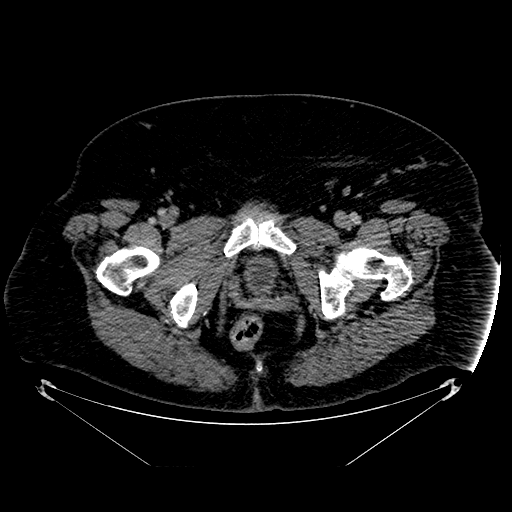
Picture 1: Contrast-enhanced CT, axial slice, soft-tissue window.
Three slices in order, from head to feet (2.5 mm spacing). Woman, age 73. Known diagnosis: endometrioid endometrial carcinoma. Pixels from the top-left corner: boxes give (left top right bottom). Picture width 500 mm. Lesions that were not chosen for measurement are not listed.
A left inguinal lymph node is seen (14 × 8 mm); box (325 179 337 189).
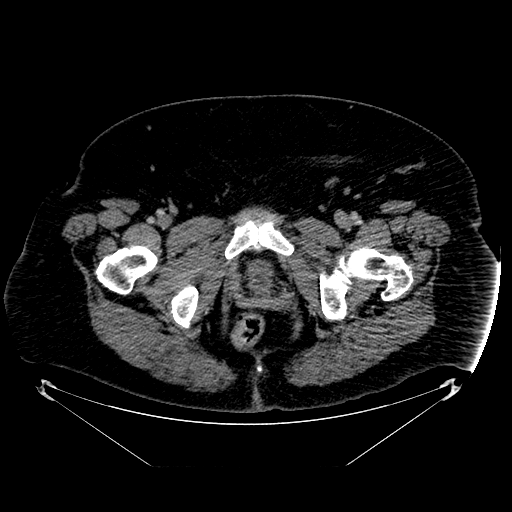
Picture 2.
A left inguinal lymph node is seen (16 × 10 mm); box (325 177 338 189).
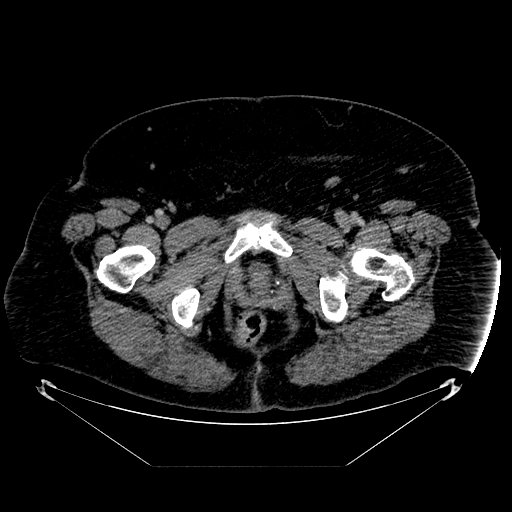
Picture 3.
A left inguinal lymph node is seen (16 × 10 mm); box (325 176 339 188).